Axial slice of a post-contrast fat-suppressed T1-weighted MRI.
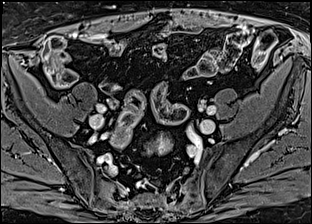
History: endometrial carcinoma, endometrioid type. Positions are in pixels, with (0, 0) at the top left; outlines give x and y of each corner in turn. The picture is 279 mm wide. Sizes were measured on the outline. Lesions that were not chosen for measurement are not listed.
Outer part of the uterus: 34 mm in long axis; <outline>170 130 174 139 174 144 170 153 162 156 154 154 147 157 142 156 141 153 143 142 149 140 150 137 156 135 158 131</outline>.